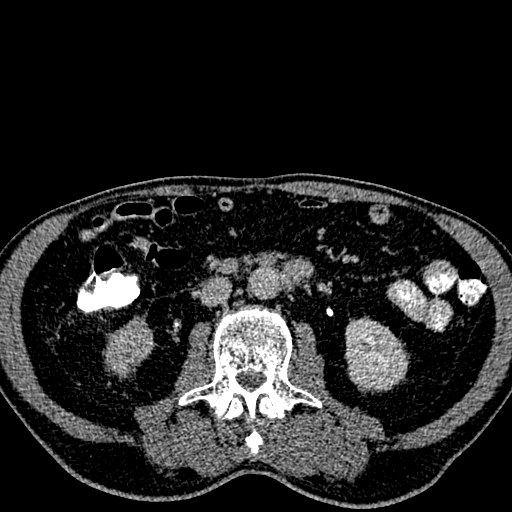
Picture 1: Delayed-phase CT, axial slice, soft-tissue window.
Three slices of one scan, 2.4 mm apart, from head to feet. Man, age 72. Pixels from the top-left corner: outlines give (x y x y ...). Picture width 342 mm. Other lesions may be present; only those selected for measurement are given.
FINDINGS:
1. The outer part of the outlined region in the right kidney is seen (43 × 29 mm); outline (140 318 146 322 154 337 153 350 126 378 115 377 105 367 104 355 107 344 124 323).
2. Para-aortic lymph node: 21 × 15 mm; outline (303 258 314 265 314 270 310 277 298 280 286 276 284 271 284 265 286 261 291 259).
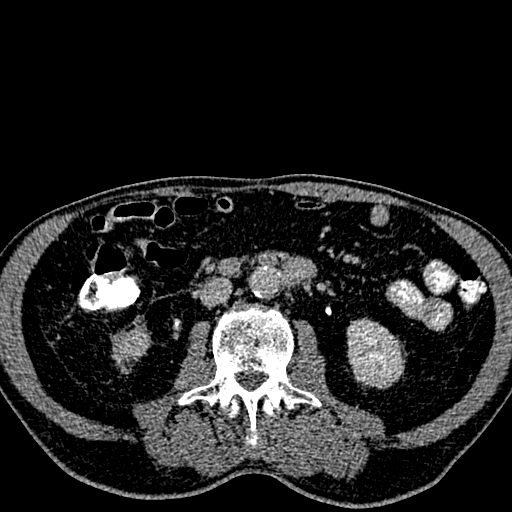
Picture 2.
FINDINGS:
1. The edge of the outlined region in the right kidney is seen (33 × 20 mm); outline (143 325 148 328 152 337 149 348 131 367 127 369 120 368 113 360 115 345 124 332 135 326).
2. Para-aortic lymph node: 17 mm in short axis; outline (293 256 302 256 314 262 316 271 314 276 309 279 292 280 284 275 283 268 284 263 286 260).
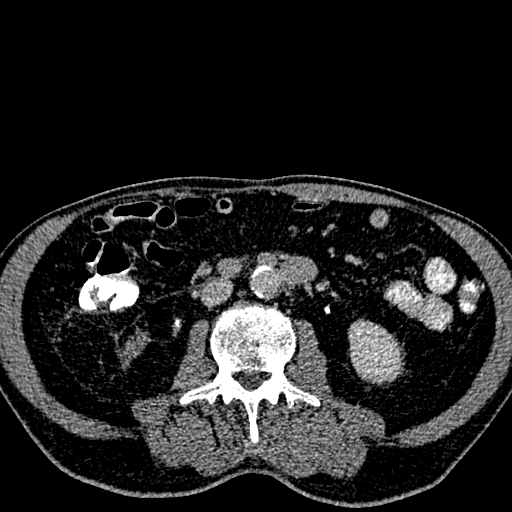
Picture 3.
FINDINGS:
1. The outer part of the outlined region in the right kidney is seen (25 × 12 mm); outline (137 331 145 331 150 333 150 338 135 358 130 360 125 360 122 358 122 348 132 333).
2. The picture shows a para-aortic lymph node, 24 × 20 mm; outline (294 256 306 256 315 263 317 268 317 273 315 278 311 281 297 284 292 283 283 278 282 275 282 266 286 260).